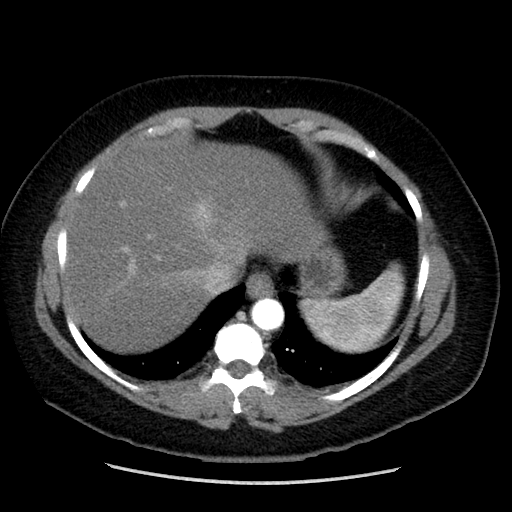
Contrast-enhanced CT, axial slice, soft-tissue window (W 360, L 60).
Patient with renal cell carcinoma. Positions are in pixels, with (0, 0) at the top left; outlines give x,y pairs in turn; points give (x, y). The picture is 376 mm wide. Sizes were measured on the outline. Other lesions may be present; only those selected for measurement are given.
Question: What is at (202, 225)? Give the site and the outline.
Answer: Hepatic mass, 2.2 × 1.5 cm; outline (202,200,205,200,208,202,212,213,212,220,210,225,203,229,199,228,194,224,192,217,194,207,197,202).